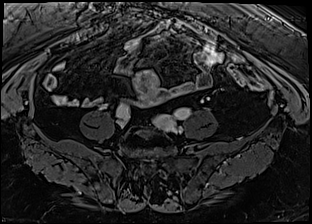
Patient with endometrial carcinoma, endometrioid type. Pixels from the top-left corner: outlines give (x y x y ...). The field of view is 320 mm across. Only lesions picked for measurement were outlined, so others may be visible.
FINDINGS: The edge of the uterus is seen (34 × 31 mm); outline (152 69 159 80 158 93 157 96 151 99 139 99 134 90 132 77 135 73 139 71).
Axial slice of a post-contrast fat-suppressed T1-weighted MRI.